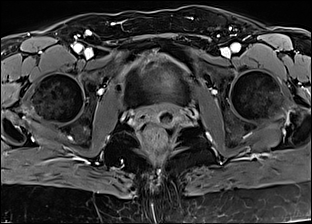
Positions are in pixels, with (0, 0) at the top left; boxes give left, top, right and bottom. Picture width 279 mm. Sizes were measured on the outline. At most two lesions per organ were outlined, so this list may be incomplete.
[{"finding": "edge of the uterus", "details": "1.8 cm in long axis", "box": "<box>159 73 175 92</box>"}]
Post-contrast fat-suppressed T1-weighted MRI, axial slice.